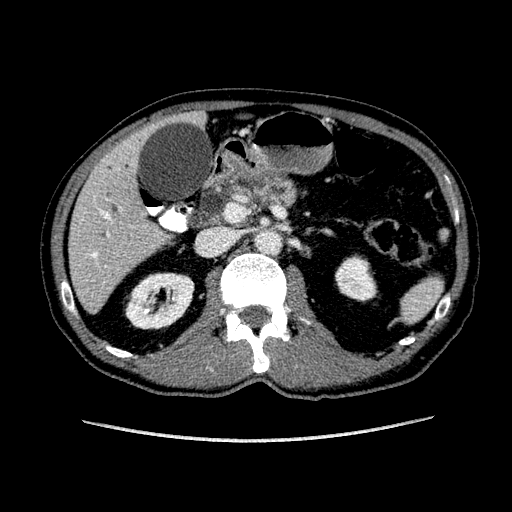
Picture 1: Axial slice of a venous-phase CT, soft-tissue window.
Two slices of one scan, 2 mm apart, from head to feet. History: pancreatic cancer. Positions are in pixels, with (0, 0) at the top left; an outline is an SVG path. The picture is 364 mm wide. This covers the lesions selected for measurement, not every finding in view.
FINDINGS: A tumor in the pancreas is seen (32 mm in long axis); outline M275 170L284 172L287 178L284 181L256 184L247 182L243 177L245 173Z.
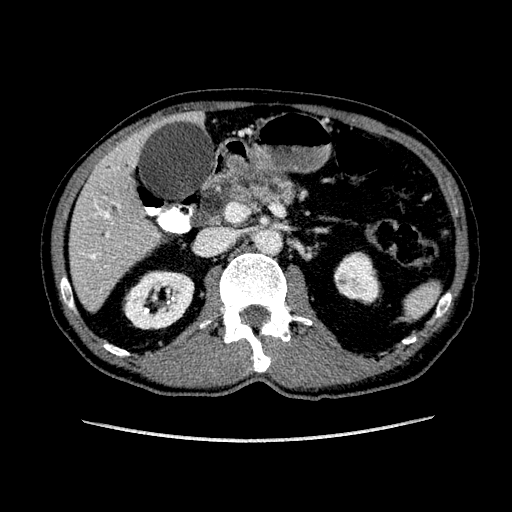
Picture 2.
FINDINGS: The picture shows a tumor in the pancreas, 32 × 14 mm; outline M254 166L260 168L277 169L278 172V174L262 182L251 185H239L236 184L235 180L236 170L242 168Z.